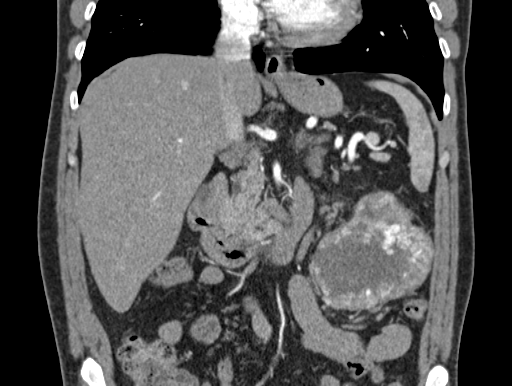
Arterial-phase CT, coronal reformat, soft-tissue window.
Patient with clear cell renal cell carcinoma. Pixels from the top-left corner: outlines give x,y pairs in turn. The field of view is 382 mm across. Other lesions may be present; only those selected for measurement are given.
The region outlined for the tumor in the left kidney is seen (9.9 cm in long axis); outline (374,192,391,192,409,214,415,227,421,228,431,240,430,243,434,250,426,279,420,286,394,300,385,307,386,310,330,309,321,298,311,274,316,256,315,247,323,237,352,219,352,209,359,198).